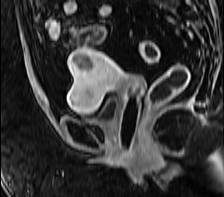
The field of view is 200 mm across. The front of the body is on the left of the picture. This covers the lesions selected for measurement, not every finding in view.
FINDINGS: The uterus with the tumor inside it is seen (70 mm in long axis).
IMPRESSION: Tissue diagnosis of the tumor in the uterus: endometrioid adenocarcinoma of the endometrium.
Sagittal reformat of a fat-suppressed T1-weighted MRI.